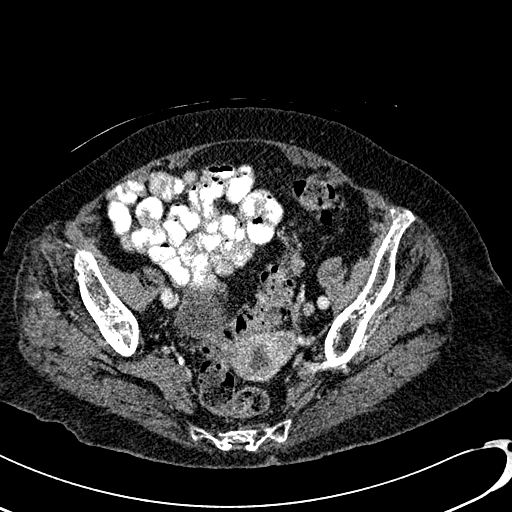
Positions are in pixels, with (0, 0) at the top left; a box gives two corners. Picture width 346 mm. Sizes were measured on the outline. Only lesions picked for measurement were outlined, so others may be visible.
- Tumor in the uterus: 2.1 × 1.9 cm, averaging 35 HU; box x1=247 y1=343 x2=273 y2=372
Pathology of the tumor in the uterus: endometrial carcinoma, endometrioid type.
Contrast-enhanced CT, axial slice, soft-tissue window (W 350, L 50).